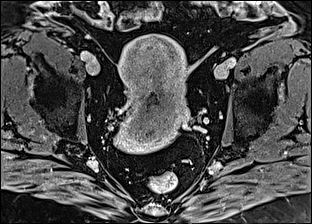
Picture 1: Axial slice of a post-contrast fat-suppressed T1-weighted MRI.
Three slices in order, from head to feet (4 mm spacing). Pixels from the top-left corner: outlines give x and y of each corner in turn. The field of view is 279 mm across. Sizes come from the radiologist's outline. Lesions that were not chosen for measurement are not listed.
The uterus with the tumor inside it is seen (112 mm in long axis); <outline>150 34 165 35 178 43 183 52 186 68 184 98 186 106 185 115 177 134 170 142 150 153 126 153 116 148 113 142 126 116 126 105 129 99 129 89 120 75 120 57 128 44 137 38</outline>.
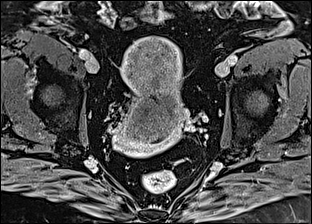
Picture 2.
Uterus with the tumor inside it: 111 × 58 mm; <outline>162 37 174 43 181 55 182 79 178 94 187 107 188 121 180 138 168 148 146 157 129 156 115 150 112 144 120 116 137 95 122 78 124 56 127 49 140 39</outline>.
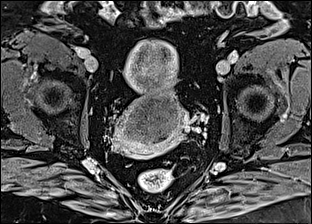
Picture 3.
Uterus with the tumor inside it: 111 mm in long axis; <outline>146 38 161 38 174 46 179 56 174 87 179 103 187 111 188 126 185 138 165 152 148 159 137 159 117 151 112 143 119 115 134 98 142 94 127 84 124 67 129 52 137 42</outline>.
Pathology of the tumor in the uterus: endometrioid endometrial carcinoma.